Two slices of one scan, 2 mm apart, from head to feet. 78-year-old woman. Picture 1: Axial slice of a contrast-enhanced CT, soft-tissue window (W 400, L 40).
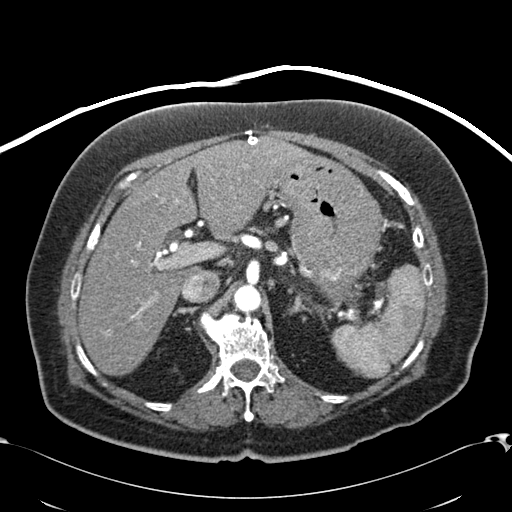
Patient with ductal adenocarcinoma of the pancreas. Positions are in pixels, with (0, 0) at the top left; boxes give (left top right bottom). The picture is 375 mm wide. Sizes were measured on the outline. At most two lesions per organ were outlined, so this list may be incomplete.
[{"finding": "edge of the pancreatic tail mass", "details": "2.1 × 1.4 cm", "box": "(334 286 360 307)"}]
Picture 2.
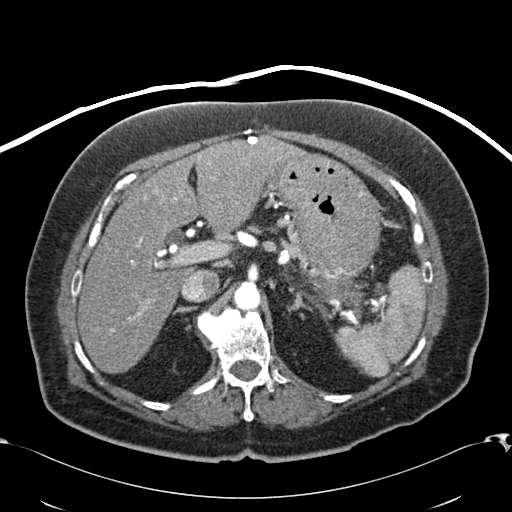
[{"finding": "pancreatic tail mass", "details": "3.2 cm in long axis", "box": "(322 280 363 308)"}]